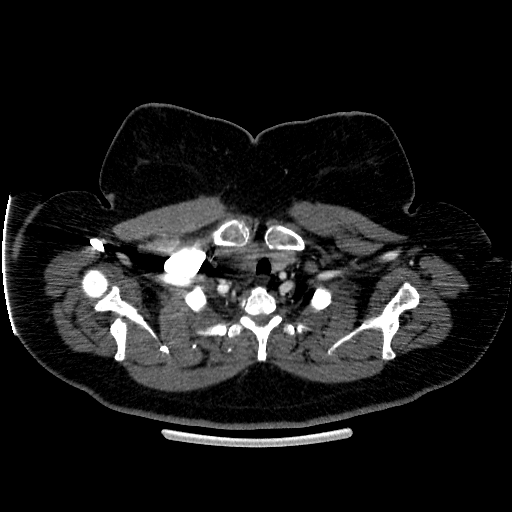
TECHNIQUE: Arterial-phase CT, axial slice, soft-tissue window, mean of 3 thin slices.
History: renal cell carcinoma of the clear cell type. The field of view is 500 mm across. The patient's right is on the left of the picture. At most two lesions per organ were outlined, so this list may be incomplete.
FINDINGS: A thyroid mass is seen (45 mm in long axis).